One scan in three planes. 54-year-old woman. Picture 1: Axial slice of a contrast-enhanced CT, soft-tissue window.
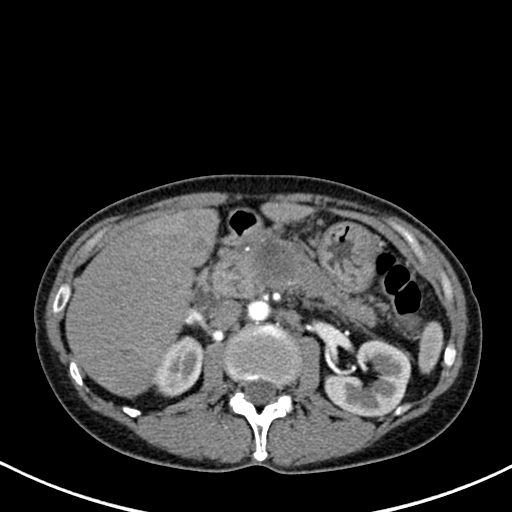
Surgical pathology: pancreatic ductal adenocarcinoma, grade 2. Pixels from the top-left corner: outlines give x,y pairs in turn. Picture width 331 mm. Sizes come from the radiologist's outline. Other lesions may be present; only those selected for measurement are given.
Measured lesion:
- Pancreatic mass: 40 × 33 mm; outline (267,236,290,238,307,257,309,266,306,277,288,286,274,286,259,281,249,266,254,244)
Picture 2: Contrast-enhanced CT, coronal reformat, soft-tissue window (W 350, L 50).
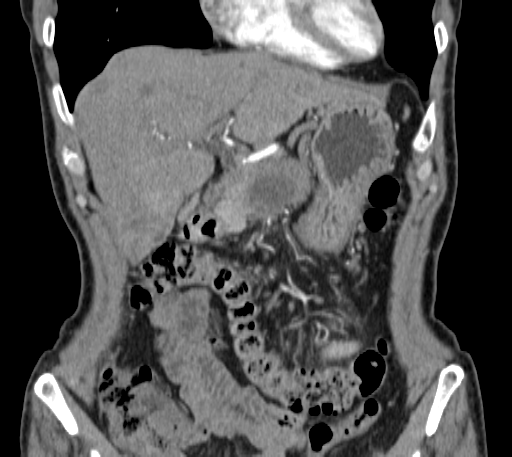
- Pancreatic mass: 43 × 35 mm; outline (267,160,292,160,310,174,304,184,305,190,296,199,289,202,281,212,267,212,250,199,251,195,246,189,249,184,249,172)
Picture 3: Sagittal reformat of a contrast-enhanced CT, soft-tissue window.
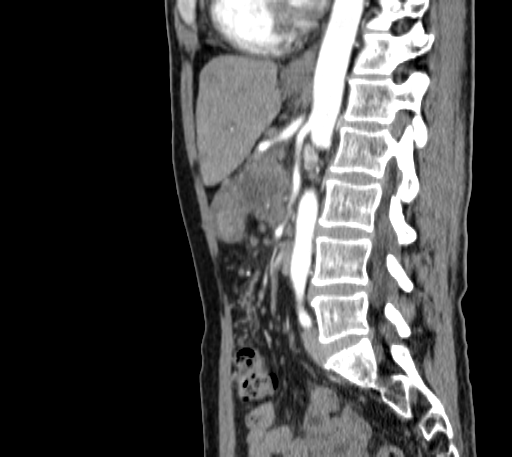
- Pancreatic mass: 37 × 30 mm; outline (250,160,272,160,276,166,284,169,287,174,286,180,288,182,272,203,261,212,249,212,247,210,238,193,239,190,235,186,238,184,236,179,239,177,241,169)
Over the whole scan the pancreatic mass measures 42 × 33 mm across and 34 mm from top to bottom, about 22 mL.